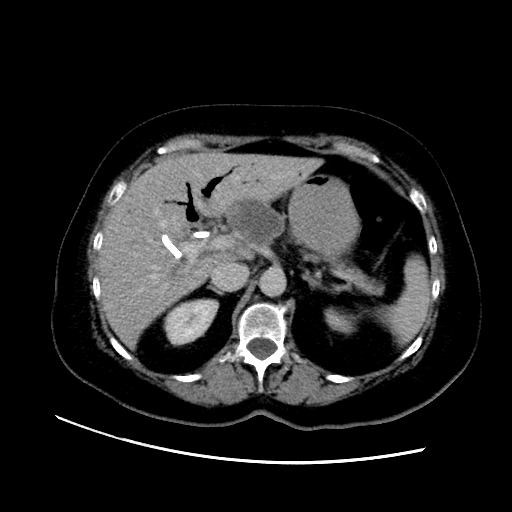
Picture 1: Contrast-enhanced CT, axial slice, soft-tissue window (W 300, L 70).
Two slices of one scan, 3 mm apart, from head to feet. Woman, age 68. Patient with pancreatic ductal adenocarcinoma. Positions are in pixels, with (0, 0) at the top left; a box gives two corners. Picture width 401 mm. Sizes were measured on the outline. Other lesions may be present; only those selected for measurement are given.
Measured lesion:
- Peripancreatic lymph node: 4.8 × 3.3 cm; box x1=225 y1=198 x2=284 y2=245
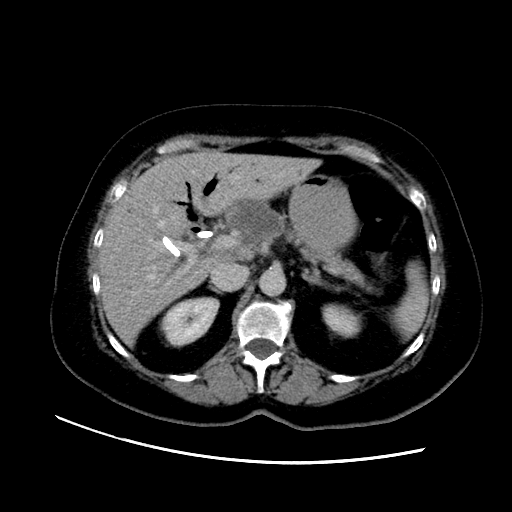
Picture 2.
- Peripancreatic lymph node: 5.0 × 3.1 cm; box x1=224 y1=198 x2=284 y2=242